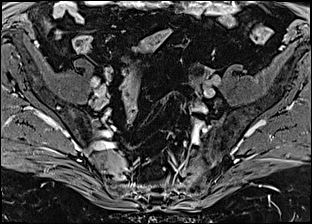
Picture 1: Axial slice of a post-contrast fat-suppressed T1-weighted MRI.
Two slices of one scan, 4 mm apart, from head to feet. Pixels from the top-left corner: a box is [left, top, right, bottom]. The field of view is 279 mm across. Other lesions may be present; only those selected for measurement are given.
- Region outlined as a left pelvic lymph node: box [190, 64, 205, 78]
- Edge of the left iliac lymph node: 7 mm in short axis; box [213, 99, 221, 107]
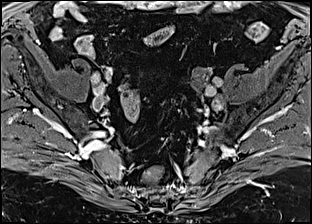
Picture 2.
- Left iliac lymph node: 18 × 12 mm; box [211, 93, 224, 112]